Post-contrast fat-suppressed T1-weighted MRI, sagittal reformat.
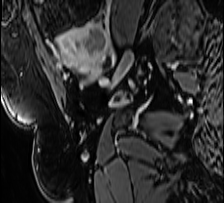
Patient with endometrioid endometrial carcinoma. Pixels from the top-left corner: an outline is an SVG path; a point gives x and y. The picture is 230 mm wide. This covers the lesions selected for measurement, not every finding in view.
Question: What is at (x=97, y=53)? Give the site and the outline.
Answer: Edge of the uterus, 68 × 55 mm; outline M100 23L109 33L116 55L115 63L97 79H83L82 74L68 67L61 59L55 40L57 35L72 26Z.
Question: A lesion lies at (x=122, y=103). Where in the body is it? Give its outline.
Answer: Pelvic lymph node, 20 mm in short axis; outline M117 90H122L130 100L122 108H111L108 106V101Z.